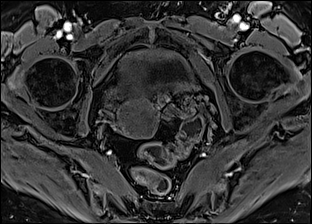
Picture 1: Post-contrast fat-suppressed T1-weighted MRI, oblique axial slice.
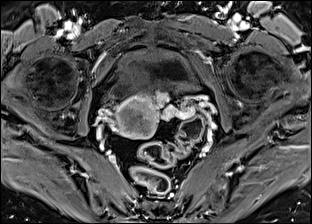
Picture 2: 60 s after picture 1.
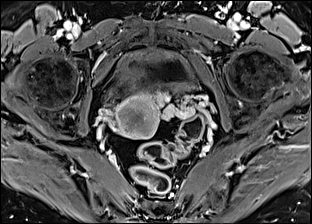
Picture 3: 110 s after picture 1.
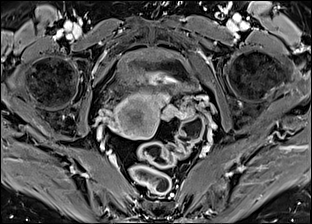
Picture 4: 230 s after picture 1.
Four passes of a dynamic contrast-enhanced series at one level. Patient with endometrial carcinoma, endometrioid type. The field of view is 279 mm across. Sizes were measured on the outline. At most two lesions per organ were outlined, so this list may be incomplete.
The tumor-bearing uterus is seen (4.4 cm in long axis).
Signal of the tumor-bearing uterus, relative to picture 1: 2.1× on picture 2, 2.2× on picture 3 and 2.2× on picture 4.